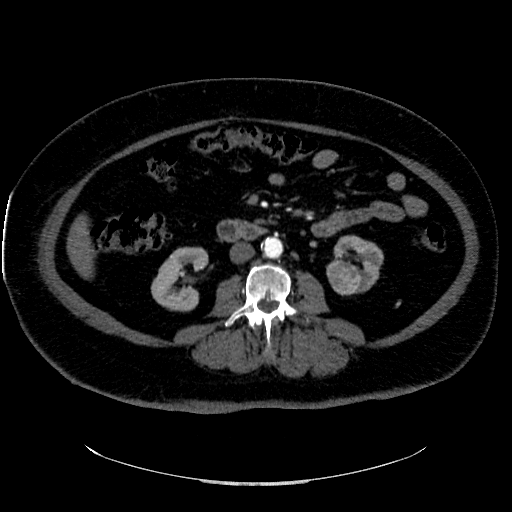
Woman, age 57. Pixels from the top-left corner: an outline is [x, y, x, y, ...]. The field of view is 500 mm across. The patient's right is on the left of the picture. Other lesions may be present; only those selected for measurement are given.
A tumor in the left kidney is seen (3.8 × 3.1 cm, about 85 HU); outline [334, 260, 341, 260, 350, 263, 357, 267, 360, 275, 360, 283, 359, 287, 355, 292, 349, 294, 342, 294, 337, 292, 333, 288, 327, 275, 327, 266, 330, 261].
Pathology of the tumor in the left kidney: clear cell RCC.
Axial slice of an arterial-phase CT, soft-tissue window (W 400, L 90), mean of 3 thin slices.